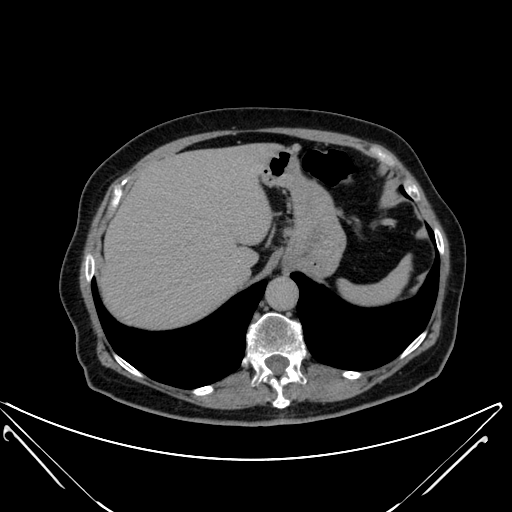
Picture 1: Contrast-enhanced CT, axial slice, soft-tissue window (W 350, L 50), mean of 3 thin slices.
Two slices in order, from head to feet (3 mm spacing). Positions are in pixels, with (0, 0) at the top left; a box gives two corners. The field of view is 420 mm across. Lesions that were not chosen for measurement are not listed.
FINDINGS: The picture shows a perigastric lymph node, 8 mm in short axis, about 50 HU; box x1=284 y1=227 x2=293 y2=237.
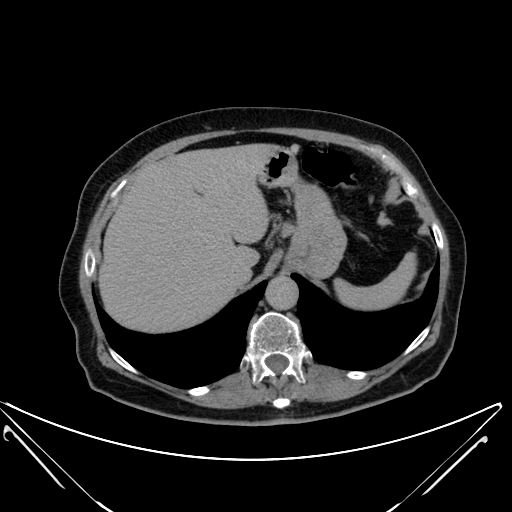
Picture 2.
FINDINGS: A perigastric lymph node is seen (15 × 11 mm, mean 50 HU); box x1=281 y1=221 x2=295 y2=237.